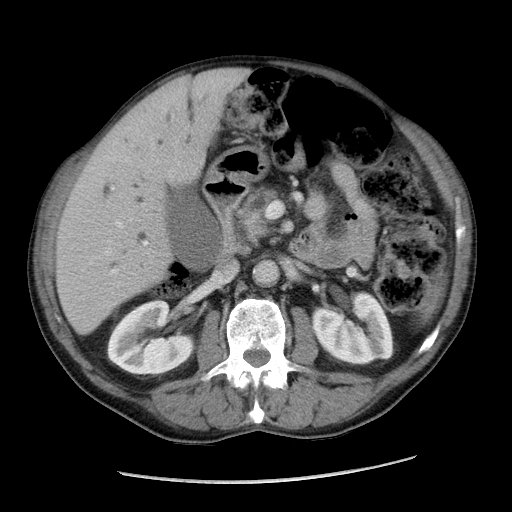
Picture 1: Axial slice of a contrast-enhanced CT, soft-tissue window (W 350, L 50).
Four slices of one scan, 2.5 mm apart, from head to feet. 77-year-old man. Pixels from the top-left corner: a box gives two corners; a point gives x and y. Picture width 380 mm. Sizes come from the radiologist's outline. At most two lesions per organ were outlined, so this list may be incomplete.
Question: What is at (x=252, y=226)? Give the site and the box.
Answer: Edge of the pancreatic head mass, 1.1 × 0.8 cm; box x1=250 y1=222 x2=264 y2=231.
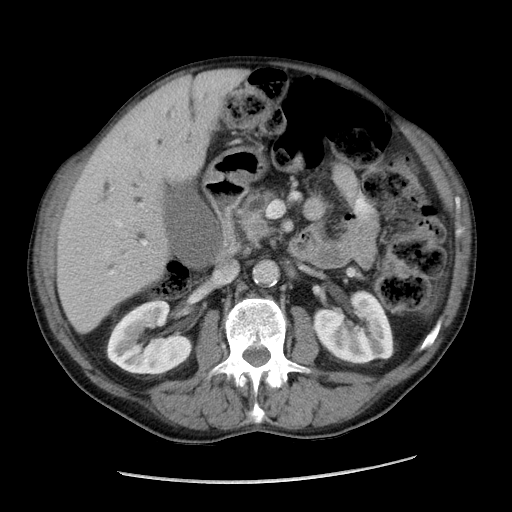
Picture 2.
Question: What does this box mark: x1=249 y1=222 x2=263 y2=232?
Answer: Outer part of the pancreatic head mass, 1.1 cm in long axis.
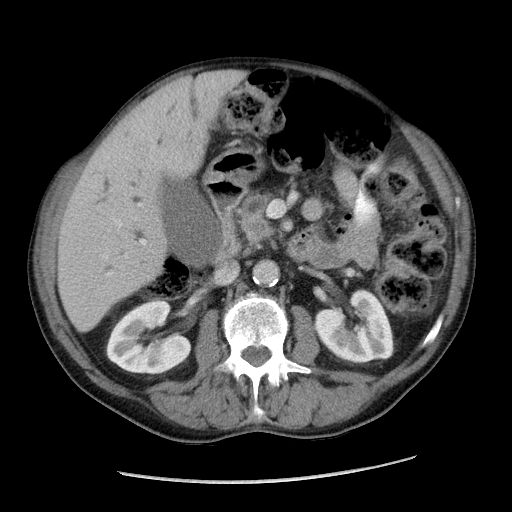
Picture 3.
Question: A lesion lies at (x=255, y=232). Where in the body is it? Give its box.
Answer: Outer part of the pancreatic head mass, 1.4 cm in long axis; box x1=248 y1=221 x2=265 y2=235.
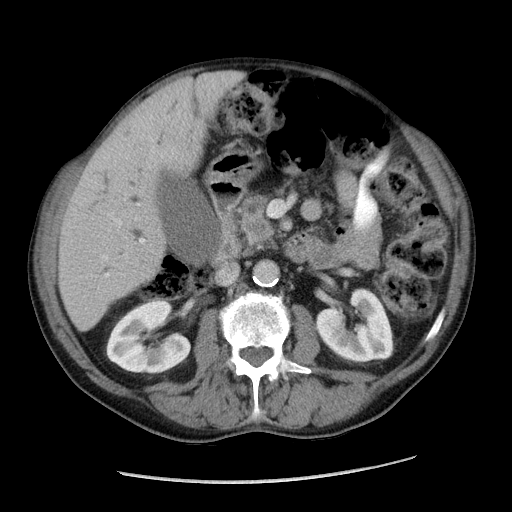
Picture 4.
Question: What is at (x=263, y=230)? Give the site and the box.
Answer: Pancreatic head mass, 1.6 cm in long axis, averaging 55 HU; box x1=247 y1=222 x2=267 y2=235.
Tissue diagnosis of the pancreatic head mass: ductal adenocarcinoma of the pancreas.